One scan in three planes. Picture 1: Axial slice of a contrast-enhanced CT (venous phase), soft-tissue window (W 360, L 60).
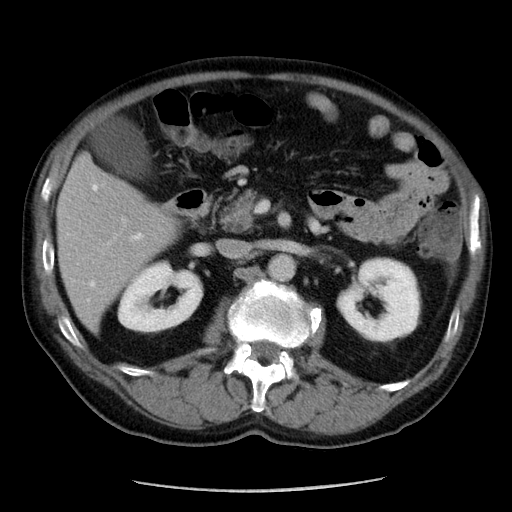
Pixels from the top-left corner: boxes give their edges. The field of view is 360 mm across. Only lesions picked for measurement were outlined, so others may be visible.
- Mass in the pancreas: 33 mm in long axis, about 45 HU; box (left=220, top=190, right=253, bottom=231)
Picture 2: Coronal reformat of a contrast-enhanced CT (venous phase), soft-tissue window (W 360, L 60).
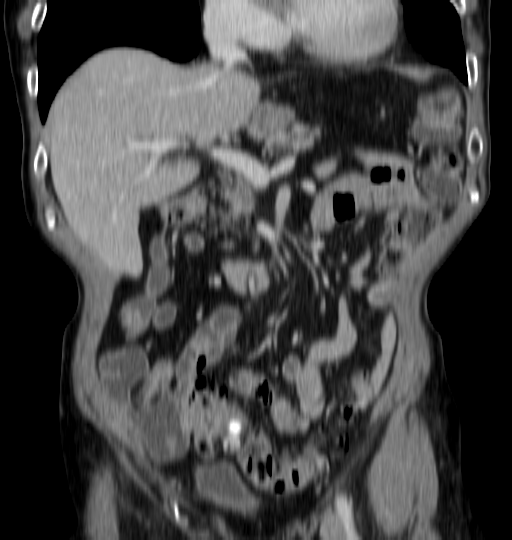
- Mass in the pancreas: 38 × 21 mm, mean 45 HU; box (left=218, top=171, right=254, bottom=212)
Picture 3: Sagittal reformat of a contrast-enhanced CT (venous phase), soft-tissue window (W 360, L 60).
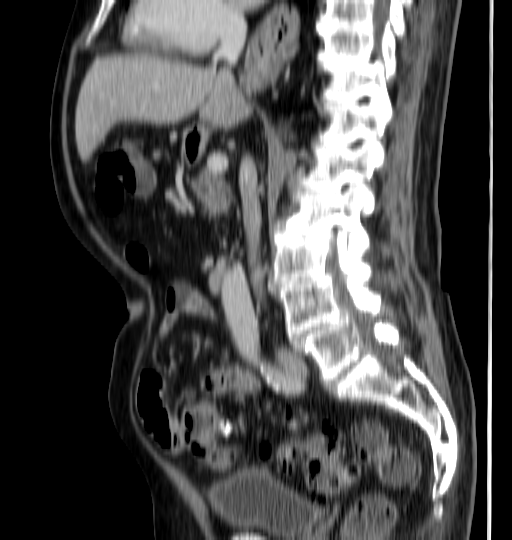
- Mass in the pancreas: 33 mm in long axis, about 50 HU; box (left=195, top=171, right=231, bottom=212)
In three dimensions the mass in the pancreas is 33 × 19 mm across and 30 mm from top to bottom, with a volume near 8.8 mL.
The mass in the pancreas proved to be pancreatic ductal adenocarcinoma.